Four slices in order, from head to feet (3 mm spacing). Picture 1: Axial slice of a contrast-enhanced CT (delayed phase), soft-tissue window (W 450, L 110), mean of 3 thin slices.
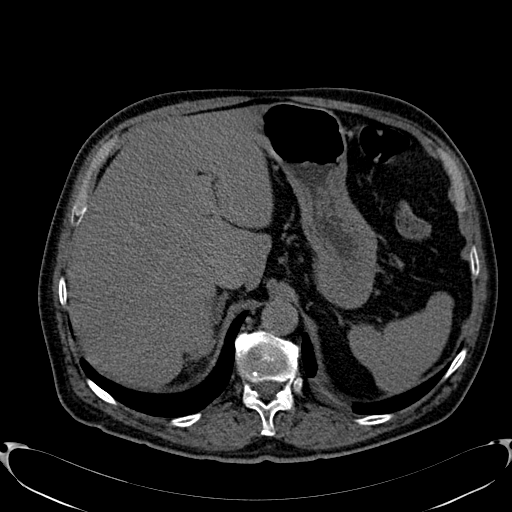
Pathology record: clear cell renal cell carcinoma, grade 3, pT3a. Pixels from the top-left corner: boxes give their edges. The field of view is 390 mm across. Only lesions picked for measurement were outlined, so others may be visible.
[{"finding": "edge of the right renal mass", "details": "3.2 × 2.2 cm", "box": "(left=185, top=319, right=213, bottom=358)"}]
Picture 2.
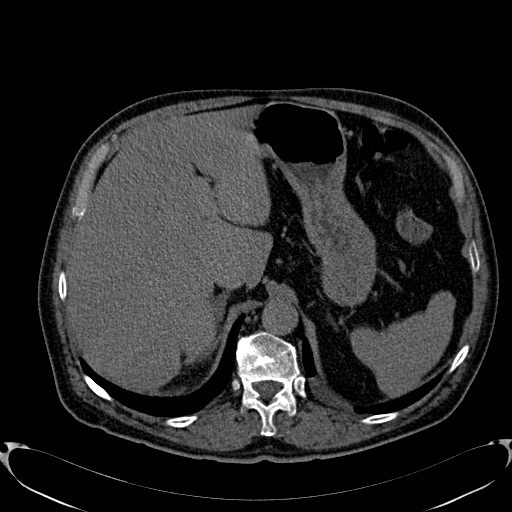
[{"finding": "outer part of the right renal mass", "details": "4.0 × 2.8 cm", "box": "(left=179, top=312, right=216, bottom=362)"}]
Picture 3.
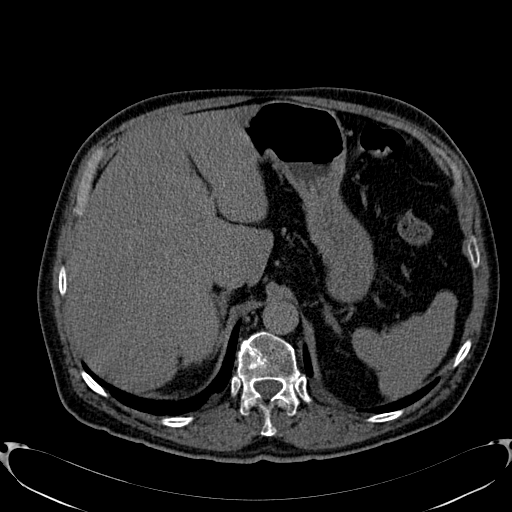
[{"finding": "outer part of the right renal mass", "details": "4.3 × 3.2 cm", "box": "(left=175, top=307, right=217, bottom=362)"}]
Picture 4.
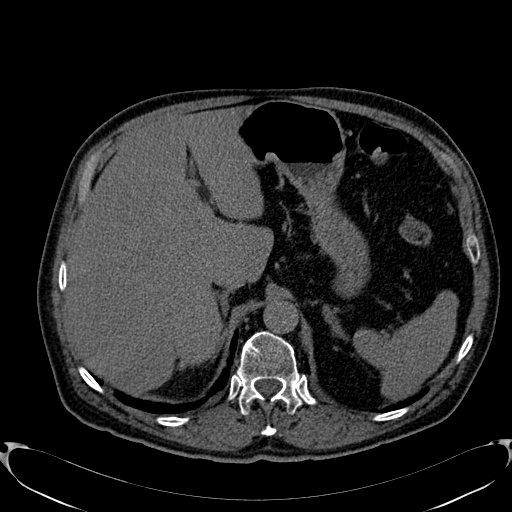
[{"finding": "right renal mass", "details": "5.4 × 3.6 cm, mean 65 HU", "box": "(left=170, top=298, right=221, bottom=363)"}]